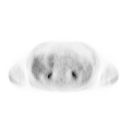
PET, axial slice, inverted gray scale from SUV 0 to 5.
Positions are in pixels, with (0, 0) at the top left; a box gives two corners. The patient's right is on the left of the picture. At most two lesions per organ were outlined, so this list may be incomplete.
- Edge of the region outlined for the tumor in the tail of the pancreas: mean SUV about 1.7; box x1=79 y1=65 x2=82 y2=70